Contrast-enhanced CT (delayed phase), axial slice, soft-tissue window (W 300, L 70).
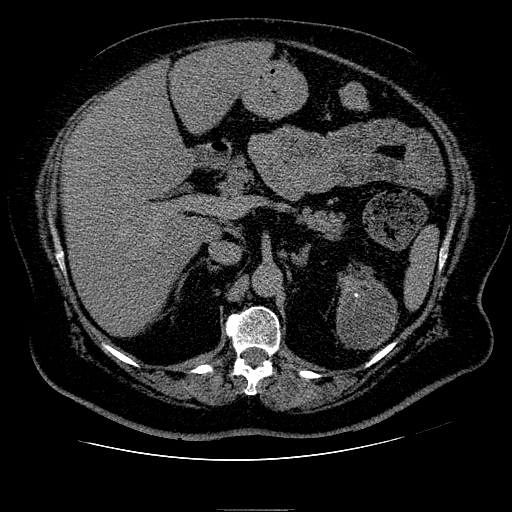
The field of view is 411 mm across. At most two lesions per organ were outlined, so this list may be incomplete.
Measured lesion: A mass in the left kidney is seen (57 mm in long axis, about 30 HU).